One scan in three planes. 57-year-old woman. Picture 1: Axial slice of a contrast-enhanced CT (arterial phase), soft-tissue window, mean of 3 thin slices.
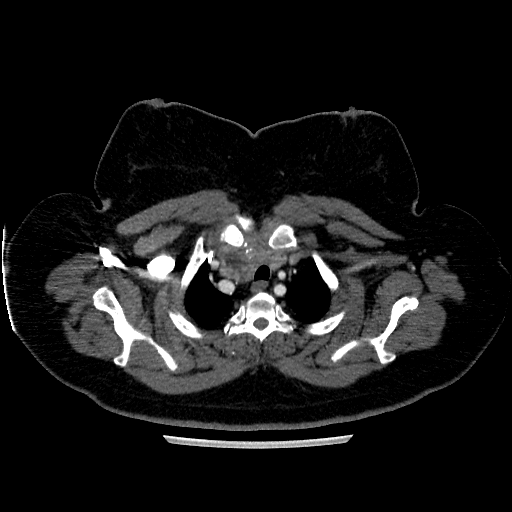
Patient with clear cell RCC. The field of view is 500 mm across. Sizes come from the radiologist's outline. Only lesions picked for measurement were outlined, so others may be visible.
Mass in the thyroid: 5.4 × 4.2 cm.
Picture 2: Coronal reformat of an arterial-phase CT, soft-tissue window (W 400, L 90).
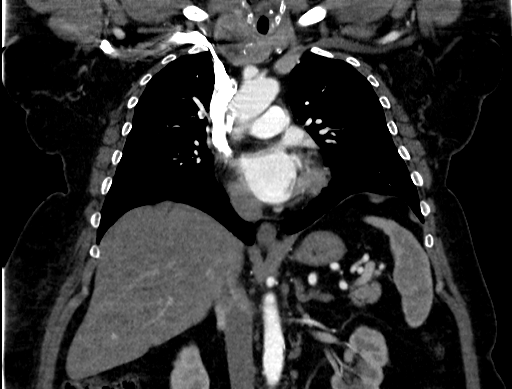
Mass in the thyroid: 6.1 × 4.0 cm.
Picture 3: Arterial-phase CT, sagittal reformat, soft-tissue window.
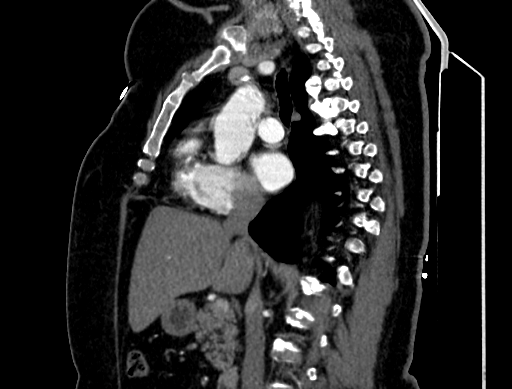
Mass in the thyroid: 6.7 × 4.1 cm.
Whole mass in the thyroid: 5.5 × 4.2 × 6.2 cm (long axis, short axis, height); volume about 56 mL.